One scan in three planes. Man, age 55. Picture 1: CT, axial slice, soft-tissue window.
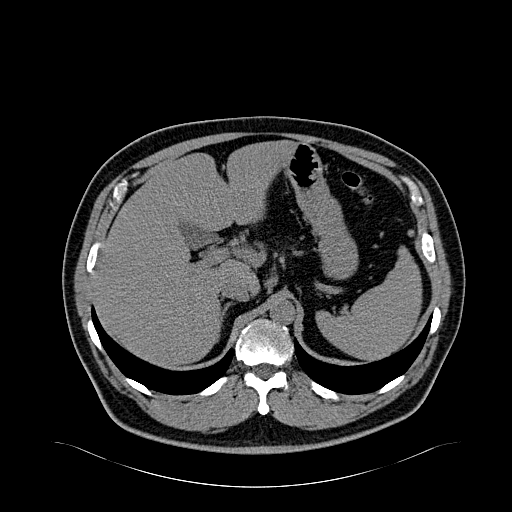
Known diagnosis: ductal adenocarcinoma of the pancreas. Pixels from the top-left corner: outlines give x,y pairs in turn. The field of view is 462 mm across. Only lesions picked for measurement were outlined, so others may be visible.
FINDINGS: The picture shows a lymph node, 33 × 22 mm; outline (261,239,266,242,265,259,262,264,257,266,252,266,235,257,232,253,232,246,237,245,249,246,257,253,259,250,253,245,253,241).
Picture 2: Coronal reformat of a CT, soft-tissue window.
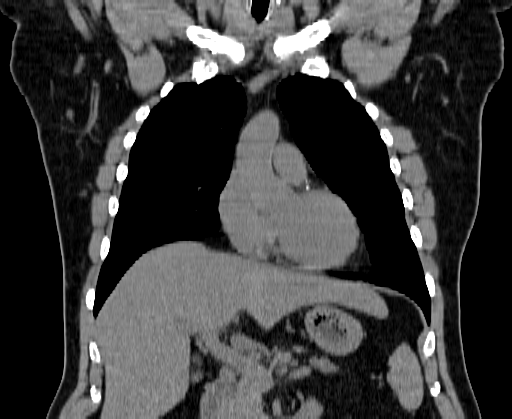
FINDINGS: A lymph node is seen (35 × 14 mm); outline (248,336,259,344,266,346,266,354,253,355,241,348,233,348,232,337).
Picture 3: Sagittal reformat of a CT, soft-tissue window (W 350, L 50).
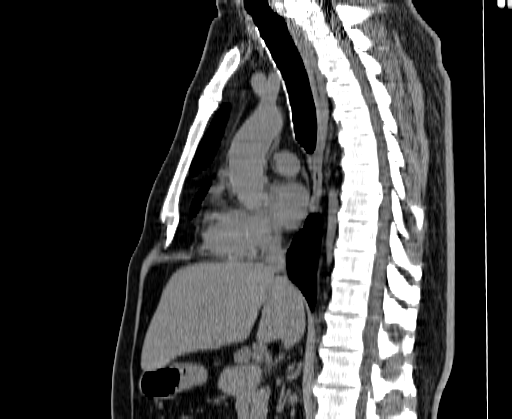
FINDINGS: Lymph node: 32 × 16 mm; outline (255,343,266,343,265,351,249,356,248,361,236,361,234,358,240,346,251,346).
Over the whole scan the lymph node measures 33 × 22 mm across and 24 mm from top to bottom, about 6.8 mL.